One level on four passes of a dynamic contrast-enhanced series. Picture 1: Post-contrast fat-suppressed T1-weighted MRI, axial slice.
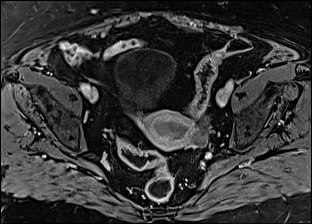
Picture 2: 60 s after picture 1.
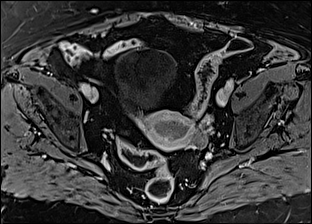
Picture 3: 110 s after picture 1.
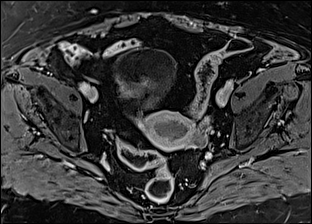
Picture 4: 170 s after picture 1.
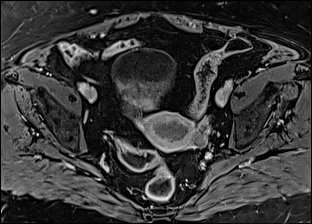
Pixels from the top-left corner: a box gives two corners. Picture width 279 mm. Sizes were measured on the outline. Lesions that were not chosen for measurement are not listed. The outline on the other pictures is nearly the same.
[{"finding": "uterus (wall and tumor together)", "details": "4.8 cm in long axis", "box": "x1=142 y1=112 x2=193 y2=152"}]
Tissue diagnosis of the tumor in the uterus: endometrial carcinoma, endometrioid type.